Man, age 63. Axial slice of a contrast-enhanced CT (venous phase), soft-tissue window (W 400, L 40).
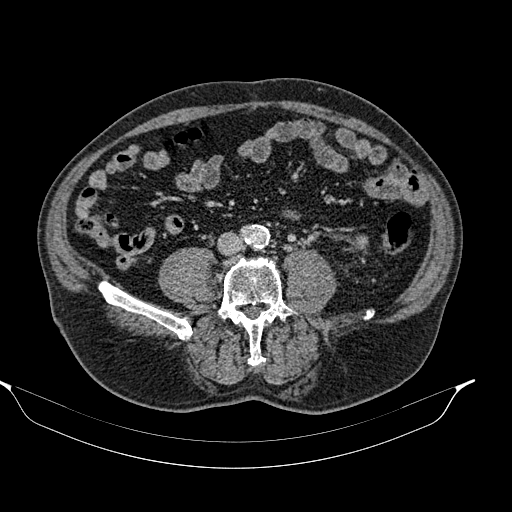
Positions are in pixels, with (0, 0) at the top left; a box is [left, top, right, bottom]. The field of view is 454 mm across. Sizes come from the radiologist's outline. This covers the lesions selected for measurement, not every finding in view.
The edge of the left renal mass is seen (1.5 × 1.3 cm); box [353, 235, 368, 248].